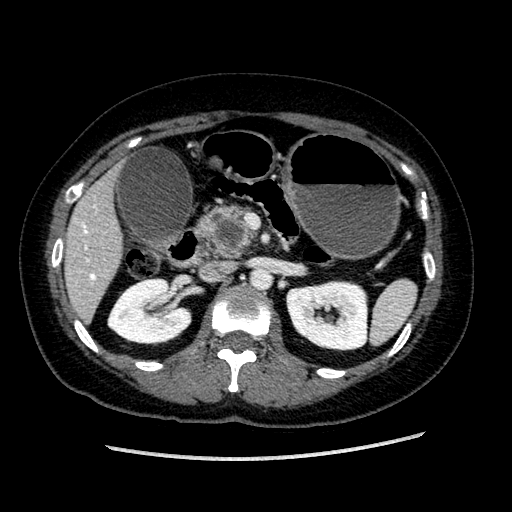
Picture 1: Axial slice of a venous-phase CT, soft-tissue window (W 400, L 90).
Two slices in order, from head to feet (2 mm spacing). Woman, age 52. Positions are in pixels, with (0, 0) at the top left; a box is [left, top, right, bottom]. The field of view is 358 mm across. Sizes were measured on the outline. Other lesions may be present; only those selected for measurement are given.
- Tumor in the head of the pancreas: 26 mm in long axis; box [215, 215, 247, 248]
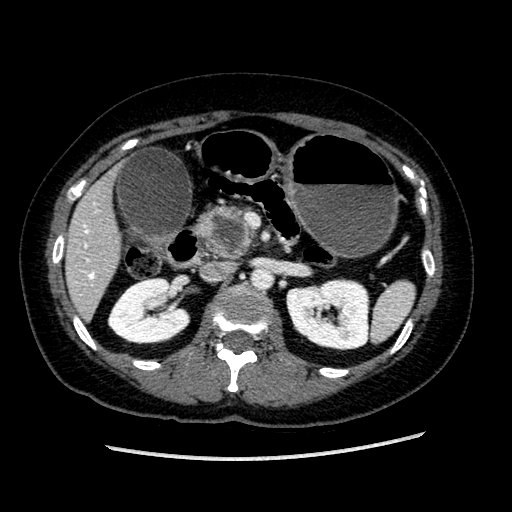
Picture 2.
- Tumor in the head of the pancreas: 28 × 23 mm; box [213, 215, 246, 250]
The tumor in the head of the pancreas proved to be ductal adenocarcinoma of the pancreas.